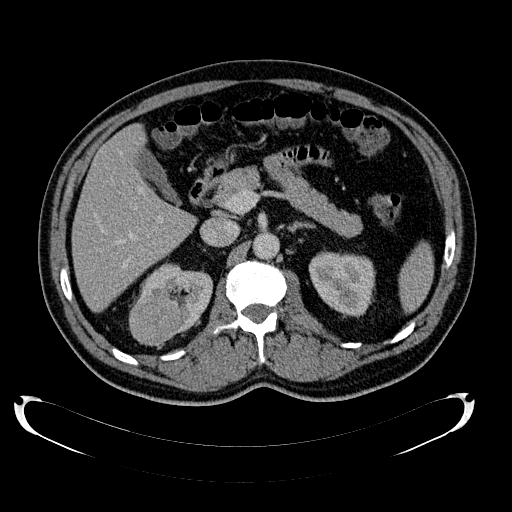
Axial slice of a contrast-enhanced CT (venous phase), soft-tissue window (W 360, L 60), mean of 3 thin slices.
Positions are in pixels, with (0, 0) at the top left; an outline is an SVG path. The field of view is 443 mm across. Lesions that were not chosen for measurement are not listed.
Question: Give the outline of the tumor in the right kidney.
Answer: Outline M148 295H157L170 299L177 303L179 309V320L174 334L157 344H146L136 339L131 332L129 324L130 311L134 303L141 297Z, 4.7 cm in long axis, about 75 HU.
Tissue diagnosis of the tumor in the right kidney: clear cell renal cell carcinoma.